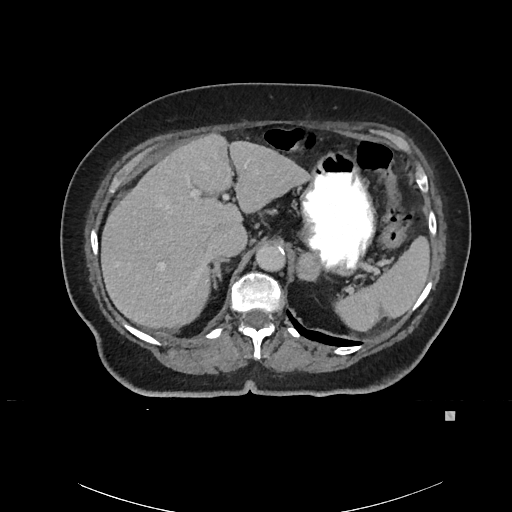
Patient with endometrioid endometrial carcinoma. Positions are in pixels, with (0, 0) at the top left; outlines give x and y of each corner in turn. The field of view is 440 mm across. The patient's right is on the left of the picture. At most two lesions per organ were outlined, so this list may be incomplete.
The picture shows a mass in the left adrenal gland, 26 mm in long axis, about 75 HU; <outline>304 252 315 254 321 268 320 275 311 281 299 278 296 274 297 258 300 253</outline>.
Axial slice of a venous-phase CT, soft-tissue window (W 400, L 50), mean of 3 thin slices.